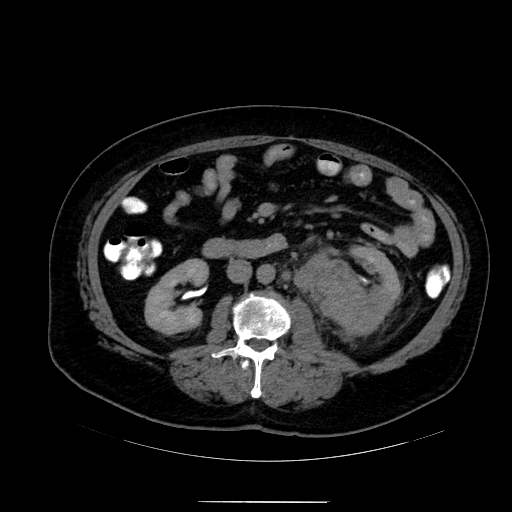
Contrast-enhanced CT (delayed phase), axial slice, soft-tissue window (W 400, L 90).
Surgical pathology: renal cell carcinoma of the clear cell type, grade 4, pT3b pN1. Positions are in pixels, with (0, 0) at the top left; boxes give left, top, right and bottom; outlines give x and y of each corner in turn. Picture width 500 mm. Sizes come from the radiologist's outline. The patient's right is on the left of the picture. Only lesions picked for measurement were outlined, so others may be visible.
[{"finding": "edge of the para-aortic lymph node", "details": "10 mm in short axis", "box": "<box>281 269 291 281</box>"}, {"finding": "edge of the venous tumor thrombus", "details": "50 mm in long axis", "outline": "<outline>325 246 328 247 330 250 330 256 322 264 313 287 307 291 299 289 296 283 296 276 299 268 321 247</outline>"}, {"finding": "mass in the left kidney", "details": "83 × 64 mm, about 65 HU", "outline": "<outline>328 259 344 259 367 290 379 284 394 291 395 295 391 308 373 331 347 338 338 324 318 309 314 300 314 289</outline>"}]